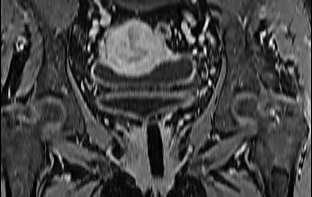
Coronal reformat of a post-contrast fat-suppressed T1-weighted MRI.
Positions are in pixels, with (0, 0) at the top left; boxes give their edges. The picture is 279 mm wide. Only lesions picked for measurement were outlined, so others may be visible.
- Tumor-bearing uterus: 60 mm in long axis; box (left=101, top=20, right=166, bottom=75)
Tissue diagnosis of the tumor in the uterus: endometrioid endometrial carcinoma.